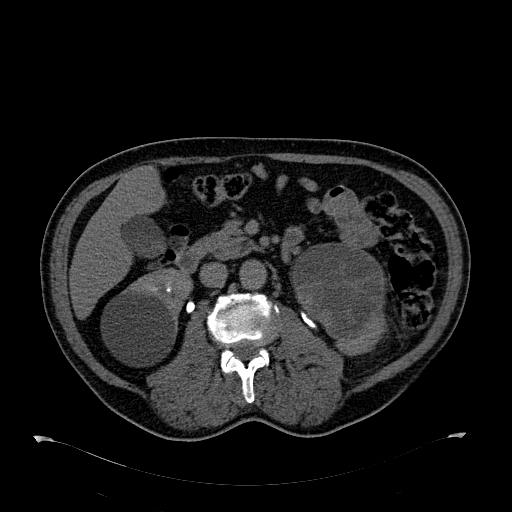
TECHNIQUE: Axial slice of a contrast-enhanced CT (delayed phase), soft-tissue window (W 450, L 110), mean of 3 thin slices.
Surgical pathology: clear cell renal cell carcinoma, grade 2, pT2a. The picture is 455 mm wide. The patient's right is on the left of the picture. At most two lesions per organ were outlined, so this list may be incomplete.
FINDINGS: The picture shows a left renal mass, 92 × 82 mm.